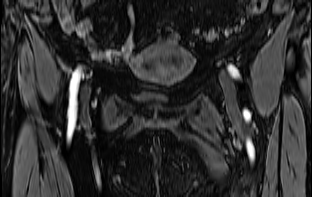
TECHNIQUE: Post-contrast fat-suppressed T1-weighted MRI, coronal reformat.
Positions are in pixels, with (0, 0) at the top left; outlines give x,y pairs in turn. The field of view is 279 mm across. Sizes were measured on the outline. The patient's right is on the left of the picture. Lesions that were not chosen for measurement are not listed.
FINDINGS: Uterus (wall and tumor together): 60 × 44 mm; outline (158,38,177,40,195,59,190,73,169,86,139,80,129,64,140,49,157,41).
IMPRESSION: Tissue diagnosis of the tumor in the uterus: endometrioid adenocarcinoma of the endometrium.